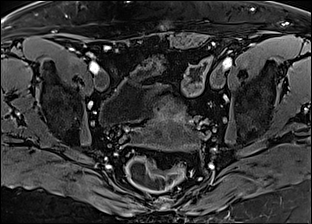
Picture 1: Axial slice of a post-contrast fat-suppressed T1-weighted MRI.
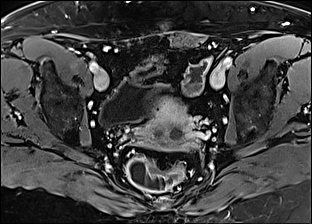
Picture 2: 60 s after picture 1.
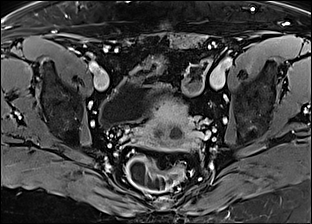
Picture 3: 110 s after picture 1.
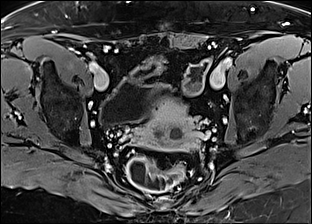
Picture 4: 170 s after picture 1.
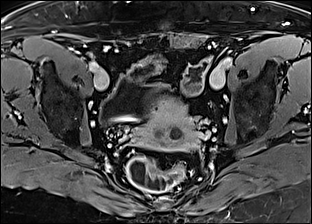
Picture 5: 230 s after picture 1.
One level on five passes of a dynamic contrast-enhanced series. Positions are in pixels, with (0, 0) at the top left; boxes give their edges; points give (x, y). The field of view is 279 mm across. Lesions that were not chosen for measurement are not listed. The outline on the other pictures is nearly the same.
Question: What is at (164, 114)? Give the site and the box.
Answer: Tumor-bearing uterus, 5.5 × 5.4 cm; box (left=136, top=97, right=196, bottom=149).
Compared with picture 1, the tumor-bearing uterus has a signal of 1.6× on picture 2, 1.6× on picture 3, 1.7× on picture 4 and 1.7× on picture 5.
The tumor in the uterus proved to be endometrioid endometrial carcinoma.